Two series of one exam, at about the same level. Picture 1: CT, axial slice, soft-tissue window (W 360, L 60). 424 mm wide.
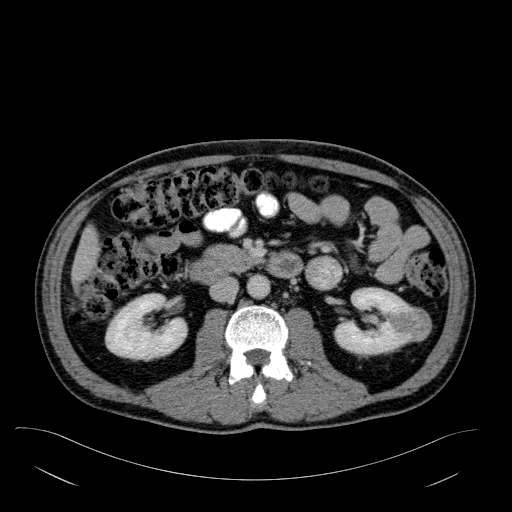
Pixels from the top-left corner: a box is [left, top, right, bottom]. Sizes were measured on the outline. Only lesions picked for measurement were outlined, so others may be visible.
- Mass in the left kidney: 38 mm in long axis, averaging 75 HU; box [387, 308, 431, 341]
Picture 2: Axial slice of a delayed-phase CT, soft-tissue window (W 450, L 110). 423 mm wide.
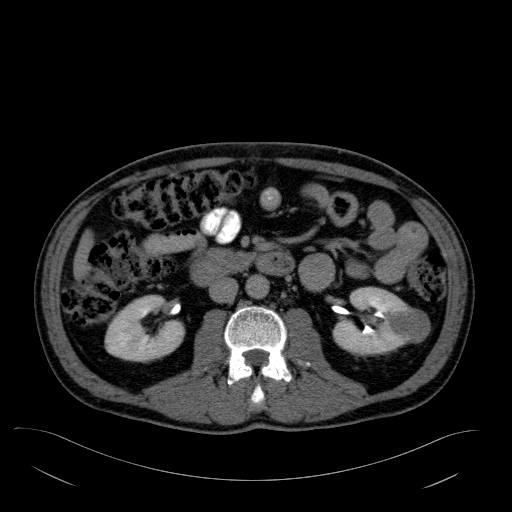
- Mass in the left kidney: 37 × 27 mm, mean 60 HU; box [388, 308, 430, 342]
The mass in the left kidney measures 75 HU on picture 1 and 60 HU on picture 2 (delayed phase).
Tissue diagnosis of the mass in the left kidney: clear cell renal cell carcinoma.